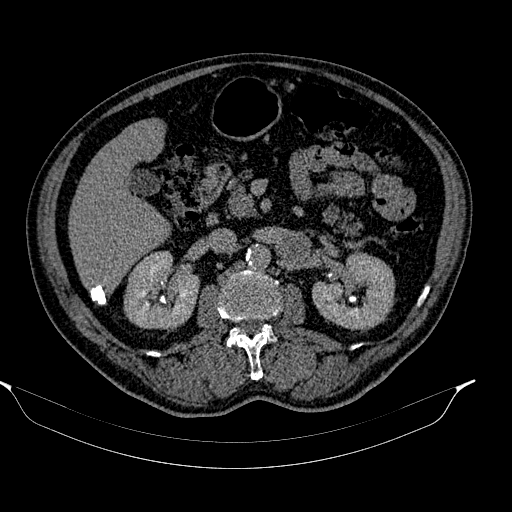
Axial slice of a contrast-enhanced CT, soft-tissue window (W 400, L 90).
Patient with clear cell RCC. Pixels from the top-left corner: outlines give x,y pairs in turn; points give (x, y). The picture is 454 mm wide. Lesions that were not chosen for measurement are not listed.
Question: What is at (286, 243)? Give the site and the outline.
Answer: Retroperitoneal lymph node, 27 mm in short axis; outline (288,232,296,232,306,237,310,245,310,253,308,258,298,262,291,262,284,259,279,255,278,250,278,240,279,238,283,234).